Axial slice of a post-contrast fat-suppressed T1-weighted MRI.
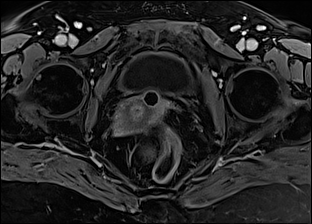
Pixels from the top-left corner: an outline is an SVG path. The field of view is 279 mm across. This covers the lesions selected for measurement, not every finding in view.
- Edge of the uterus: 59 × 35 mm; outline M141 96L145 106L150 109L162 99L169 101L163 119L147 131L113 136L115 111L122 99Z